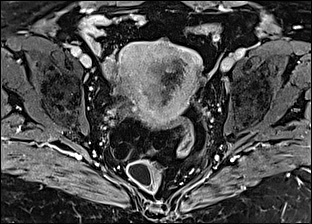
Picture 1: Post-contrast fat-suppressed T1-weighted MRI, axial slice.
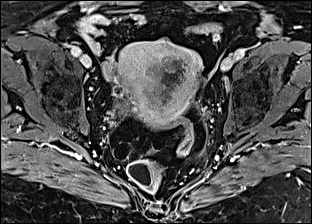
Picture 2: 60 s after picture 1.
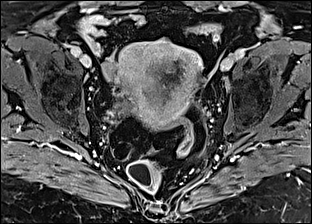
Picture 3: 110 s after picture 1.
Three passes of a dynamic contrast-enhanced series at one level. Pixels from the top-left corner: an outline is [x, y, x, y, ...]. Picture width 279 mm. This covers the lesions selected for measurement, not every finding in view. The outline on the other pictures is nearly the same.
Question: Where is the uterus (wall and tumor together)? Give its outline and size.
Answer: Outline [167, 38, 173, 43, 196, 52, 203, 62, 203, 70, 196, 95, 190, 107, 178, 119, 168, 123, 154, 123, 144, 119, 132, 108, 121, 87, 117, 71, 119, 51, 125, 45], 81 mm in long axis.
Pathology of the tumor in the uterus: endometrioid endometrial carcinoma.